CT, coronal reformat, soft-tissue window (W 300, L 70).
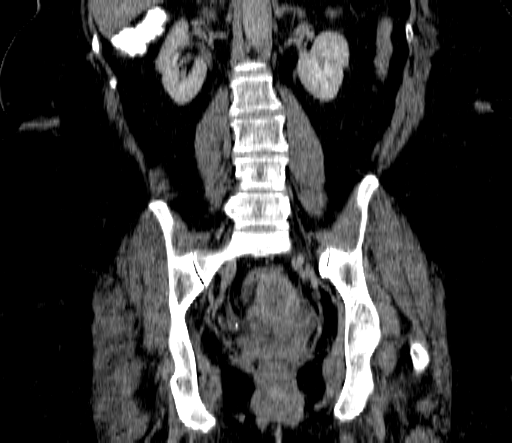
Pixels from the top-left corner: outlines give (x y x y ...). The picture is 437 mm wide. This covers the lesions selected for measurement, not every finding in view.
The picture shows the outlined region in the uterus, 3.9 cm in long axis; outline (268 278 279 278 288 289 291 300 289 304 290 311 288 318 286 319 273 319 262 311 261 303 264 297 264 283).
Tissue diagnosis of the tumor in the uterus: endometrial carcinoma, endometrioid type.